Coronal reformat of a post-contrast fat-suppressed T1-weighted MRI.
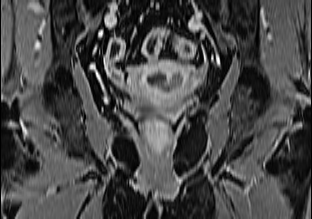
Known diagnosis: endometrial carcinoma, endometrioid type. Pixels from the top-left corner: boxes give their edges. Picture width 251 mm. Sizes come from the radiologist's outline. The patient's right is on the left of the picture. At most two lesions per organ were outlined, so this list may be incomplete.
- Tumor-bearing uterus: 5.6 cm in long axis; box (left=127, top=57, right=195, bottom=108)